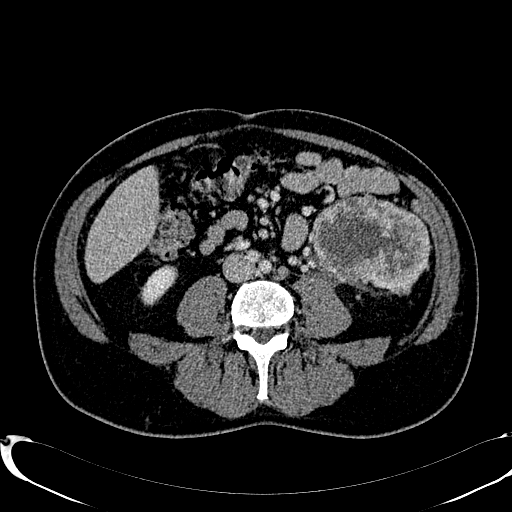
Axial slice of a venous-phase CT, soft-tissue window.
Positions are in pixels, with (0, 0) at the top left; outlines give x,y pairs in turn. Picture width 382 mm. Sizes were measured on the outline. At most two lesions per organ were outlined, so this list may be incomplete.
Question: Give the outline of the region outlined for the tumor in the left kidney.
Answer: Outline (370,195,416,215,427,231,429,252,424,269,408,293,399,294,371,282,345,282,330,276,319,259,312,236,314,222,320,211,337,201), 90 mm in long axis.
Pathology of the tumor in the left kidney: clear cell renal cell carcinoma.